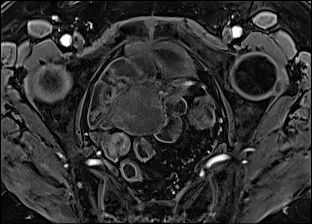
Picture 1: Post-contrast fat-suppressed T1-weighted MRI, oblique axial slice.
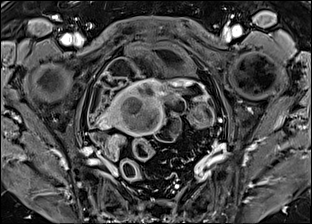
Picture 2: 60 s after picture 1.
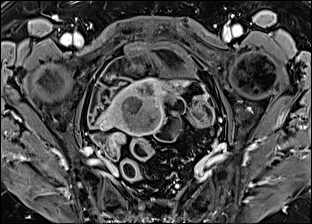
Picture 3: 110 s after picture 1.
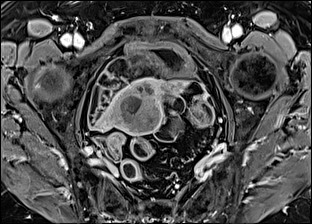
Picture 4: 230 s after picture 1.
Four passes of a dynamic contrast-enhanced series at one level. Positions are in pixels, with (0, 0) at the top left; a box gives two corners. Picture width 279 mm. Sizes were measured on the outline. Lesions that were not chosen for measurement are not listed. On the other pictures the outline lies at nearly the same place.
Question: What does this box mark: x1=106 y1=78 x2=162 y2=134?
Answer: Uterus (wall and tumor together), 58 mm in long axis.
Signal of the uterus (wall and tumor together), relative to picture 1: 2.1× on picture 2, 2.1× on picture 3 and 2.2× on picture 4.
Pathology of the tumor in the uterus: endometrioid endometrial carcinoma.